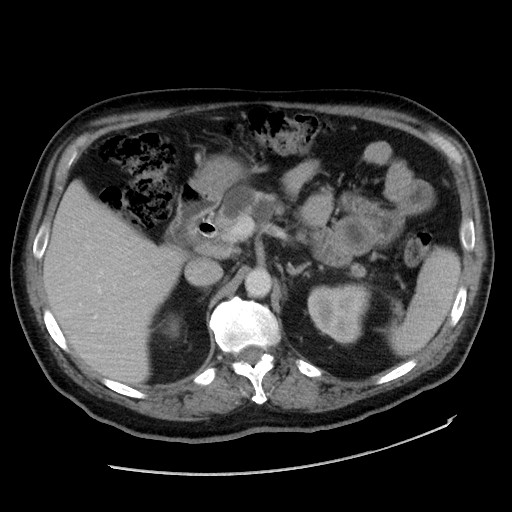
Picture 1: Axial slice of a contrast-enhanced CT, soft-tissue window (W 350, L 50).
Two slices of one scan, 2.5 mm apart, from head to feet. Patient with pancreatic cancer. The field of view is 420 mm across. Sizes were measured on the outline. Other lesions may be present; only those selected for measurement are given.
Selected for measurement:
- Mass in the pancreas: 3.2 × 2.0 cm, about 10 HU
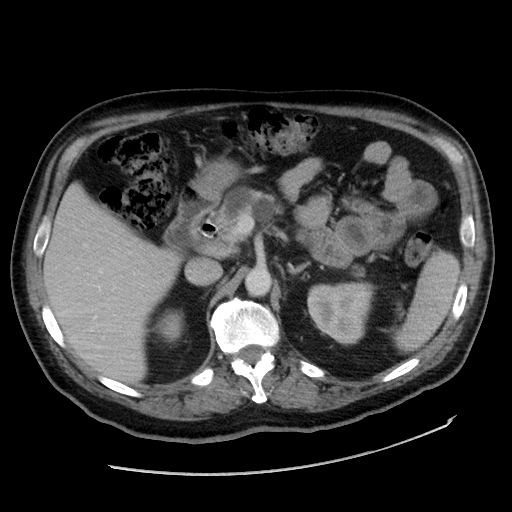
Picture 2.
- Mass in the pancreas: 3.0 × 1.9 cm, averaging 15 HU